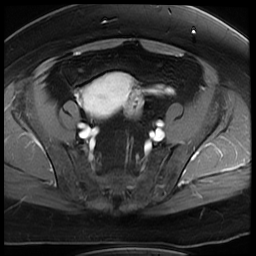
TECHNIQUE: Post-contrast fat-suppressed T1-weighted MRI, axial slice.
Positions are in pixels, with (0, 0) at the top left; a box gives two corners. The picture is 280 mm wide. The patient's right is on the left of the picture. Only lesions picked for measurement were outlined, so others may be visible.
FINDINGS:
1. A uterine lesion is seen (14 × 8 mm); box x1=96 y1=93 x2=107 y2=100.
2. A tumor in the uterus is seen (30 × 29 mm); box x1=104 y1=73 x2=129 y2=98.
IMPRESSION: Pathology of the tumor in the uterus: endometrioid adenocarcinoma of the endometrium.